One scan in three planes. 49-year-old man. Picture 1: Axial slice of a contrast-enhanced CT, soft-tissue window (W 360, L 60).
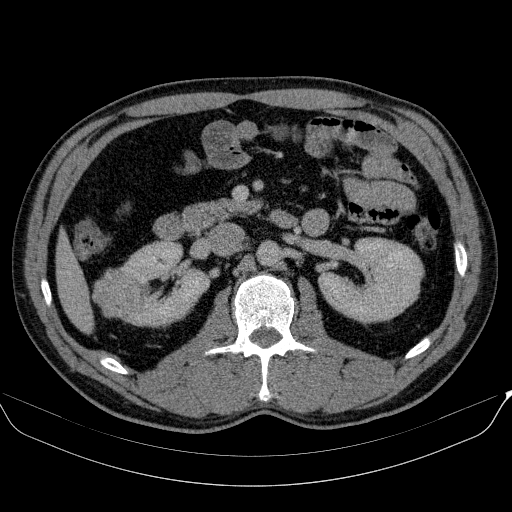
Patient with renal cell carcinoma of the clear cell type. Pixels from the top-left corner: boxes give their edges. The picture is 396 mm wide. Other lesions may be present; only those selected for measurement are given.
- Mass in the right kidney: 46 × 39 mm, averaging 70 HU; box (left=92, top=268, right=147, bottom=321)
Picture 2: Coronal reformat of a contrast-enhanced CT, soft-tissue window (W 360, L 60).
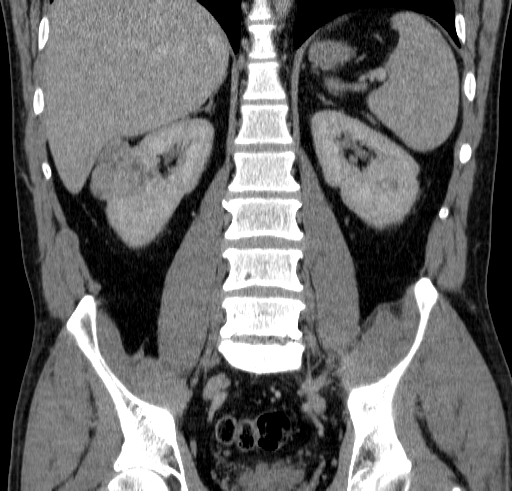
- Mass in the right kidney: 51 × 44 mm, mean 60 HU; box (left=90, top=138, right=149, bottom=199)
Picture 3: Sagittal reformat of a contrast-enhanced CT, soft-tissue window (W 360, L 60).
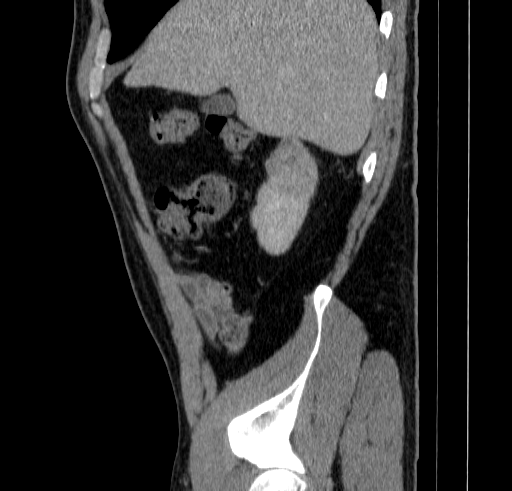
- Mass in the right kidney: 52 mm in long axis, averaging 65 HU; box (left=265, top=136, right=317, bottom=197)
Over the whole scan the mass in the right kidney measures 50 × 39 mm across and 50 mm from top to bottom, about 43 mL.